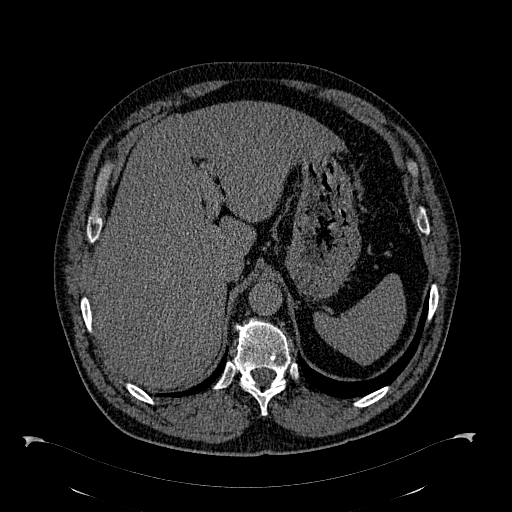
Picture 1: Axial slice of a contrast-enhanced CT (delayed phase), soft-tissue window (W 450, L 110).
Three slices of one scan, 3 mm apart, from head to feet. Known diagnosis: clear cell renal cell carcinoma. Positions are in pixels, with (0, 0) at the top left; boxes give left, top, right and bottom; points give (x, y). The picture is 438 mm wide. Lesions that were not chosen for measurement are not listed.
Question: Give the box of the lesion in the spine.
Answer: <box>274 354 286 365</box>, 11 mm in long axis.
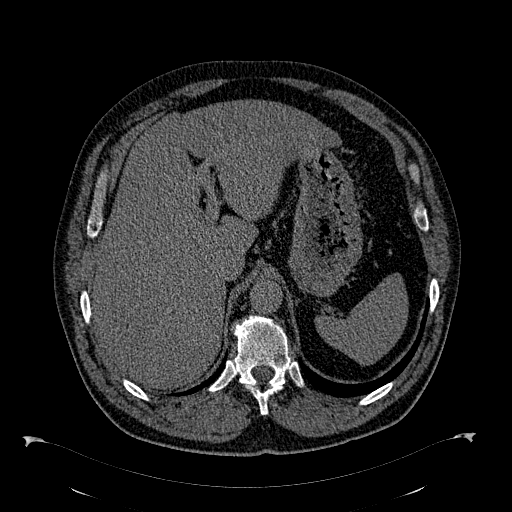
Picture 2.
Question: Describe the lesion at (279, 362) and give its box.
Answer: Lesion in the spine, 11 × 10 mm; <box>274 354 285 365</box>.
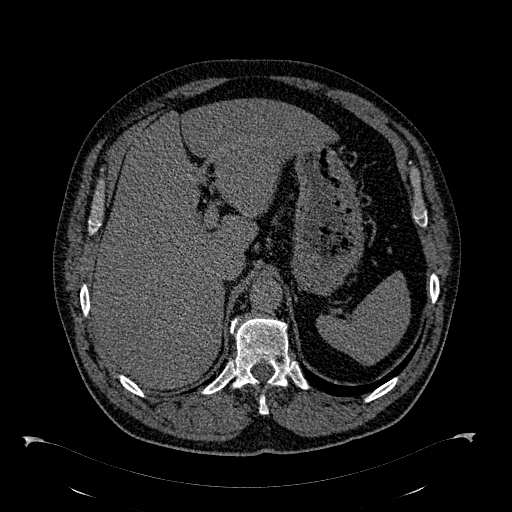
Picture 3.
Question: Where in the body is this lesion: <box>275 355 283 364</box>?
Answer: Lesion in the spine, 9 × 8 mm.